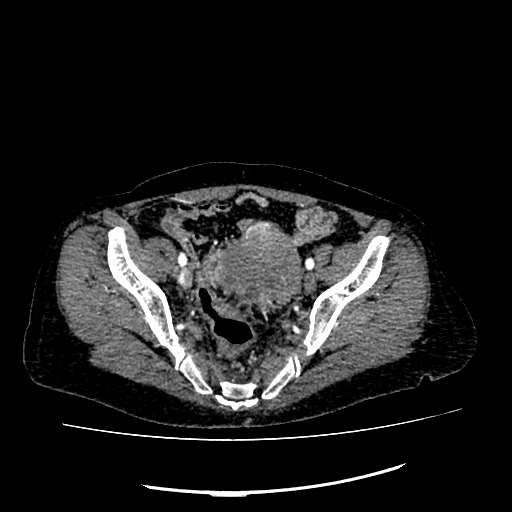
Picture 1: Axial slice of a contrast-enhanced CT, soft-tissue window.
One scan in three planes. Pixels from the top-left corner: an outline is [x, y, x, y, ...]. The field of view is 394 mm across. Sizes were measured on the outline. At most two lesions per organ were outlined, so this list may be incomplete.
Measured lesion: A mass in the pelvis is seen (6.7 × 6.0 cm); outline [273, 239, 296, 247, 301, 278, 298, 289, 289, 302, 270, 309, 257, 309, 225, 295, 221, 287, 221, 258, 230, 244, 239, 241].
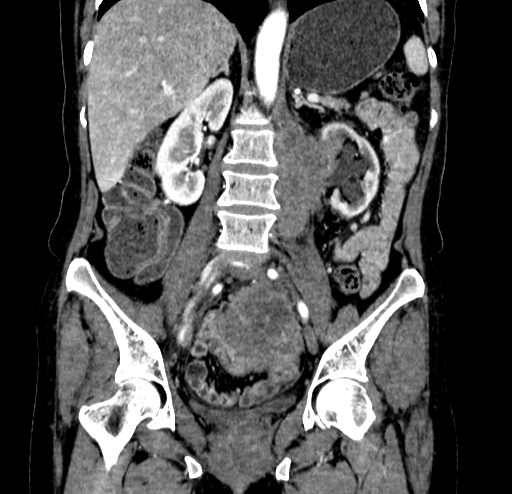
Picture 2: Coronal reformat of a contrast-enhanced CT, soft-tissue window (W 300, L 70).
The picture shows a mass in the pelvis, 7.2 cm in long axis; outline [259, 281, 266, 282, 271, 287, 288, 292, 297, 318, 294, 321, 298, 322, 296, 326, 303, 341, 300, 353, 273, 355, 270, 358, 273, 360, 240, 361, 233, 345, 222, 338, 212, 324, 230, 306, 235, 294, 231, 293]. A retroperitoneal mass (part 1 of 2) is seen (2.0 × 0.7 cm); outline [281, 227, 299, 227, 303, 228, 304, 230, 291, 235, 282, 235, 279, 232, 279, 229]. The picture shows a retroperitoneal mass (part 2 of 2), 7.6 cm in long axis; outline [275, 122, 297, 122, 308, 131, 305, 133, 334, 145, 331, 155, 335, 156, 331, 159, 335, 164, 328, 170, 329, 176, 324, 181, 332, 183, 322, 193, 321, 208, 284, 216, 280, 215, 280, 205, 276, 198, 277, 183, 274, 181, 283, 175, 279, 169, 281, 160, 274, 145, 278, 138, 279, 126].
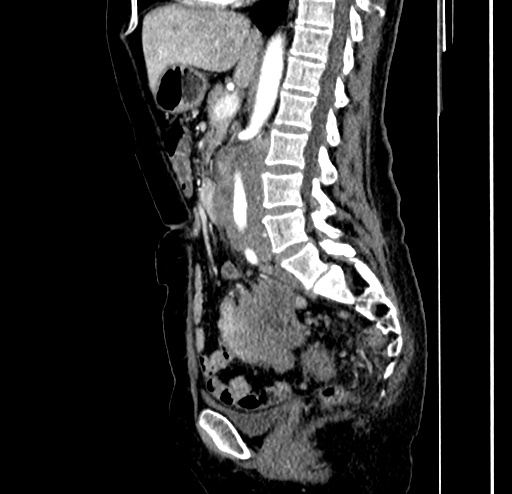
Picture 3: Sagittal reformat of a contrast-enhanced CT, soft-tissue window (W 300, L 70).
Retroperitoneal mass: 9.4 cm in long axis; outline [254, 141, 264, 141, 267, 144, 260, 173, 264, 214, 259, 222, 264, 230, 263, 235, 267, 236, 272, 248, 269, 261, 263, 261, 254, 251, 231, 248, 226, 230, 214, 223, 216, 215, 214, 197, 219, 183, 216, 181, 219, 175, 216, 160, 223, 157, 223, 153, 228, 149, 244, 147]. A mass in the pelvis is seen (6.8 × 4.9 cm); outline [260, 278, 277, 280, 292, 291, 290, 302, 294, 316, 309, 335, 305, 341, 289, 349, 294, 358, 290, 361, 266, 361, 262, 359, 265, 358, 258, 356, 240, 337, 241, 324, 233, 319, 233, 312, 237, 306, 252, 306, 249, 302, 258, 297, 261, 288, 258, 284, 260, 282, 257, 280].
Over the whole scan the mass in the pelvis measures 7.3 × 6.0 × 6.6 cm (long axis, short axis, height), about 110 mL.